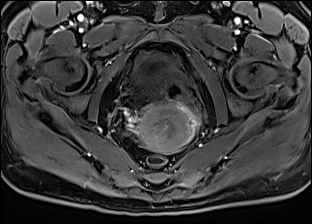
Picture 1: Post-contrast fat-suppressed T1-weighted MRI, oblique axial slice.
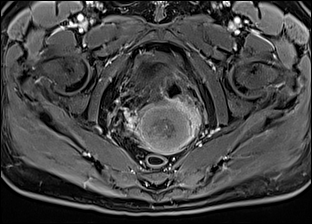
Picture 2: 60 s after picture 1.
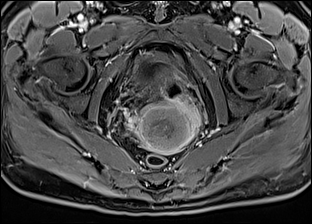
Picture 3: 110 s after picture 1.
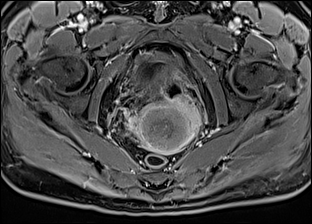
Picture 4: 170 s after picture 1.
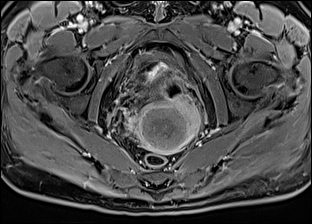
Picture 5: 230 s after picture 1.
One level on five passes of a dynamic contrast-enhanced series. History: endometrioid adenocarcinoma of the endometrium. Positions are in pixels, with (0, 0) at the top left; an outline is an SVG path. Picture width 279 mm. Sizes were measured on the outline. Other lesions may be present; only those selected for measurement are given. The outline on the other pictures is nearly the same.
The tumor-bearing uterus is seen (55 × 49 mm); outline M154 101H167L185 106L194 113L197 121L196 131L190 141L181 149L167 154L147 148L137 131L138 117L141 109Z.